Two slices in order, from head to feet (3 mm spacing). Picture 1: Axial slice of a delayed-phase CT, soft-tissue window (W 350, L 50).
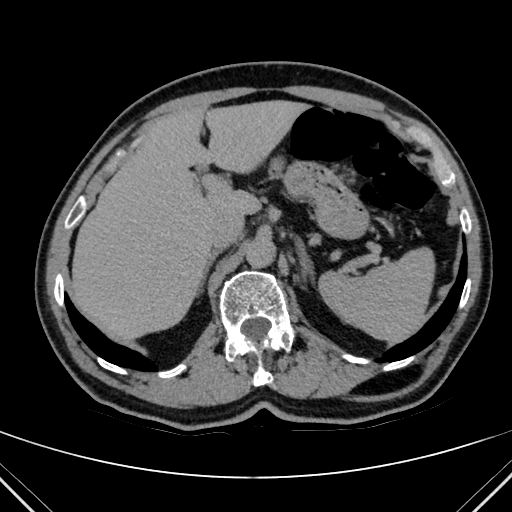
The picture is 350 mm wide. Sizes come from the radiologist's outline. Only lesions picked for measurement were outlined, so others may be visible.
A lesion in the right adrenal gland is seen (11 × 4 mm).
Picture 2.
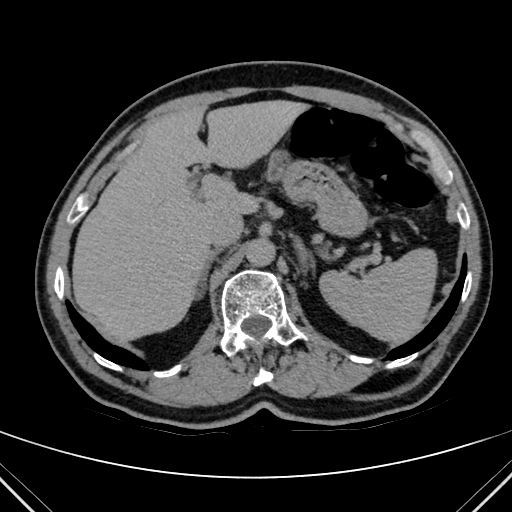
Lesion in the right adrenal gland: 16 × 8 mm, mean 10 HU.